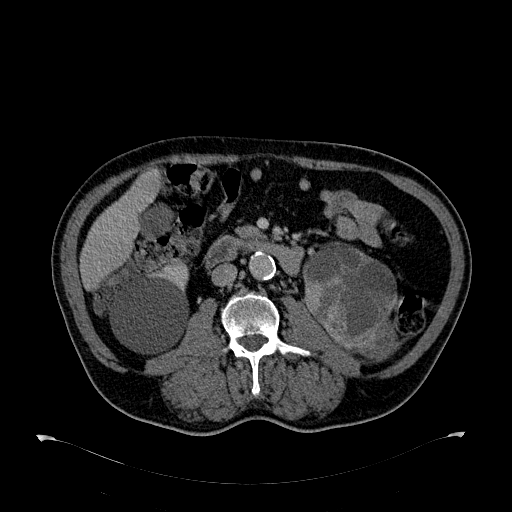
Contrast-enhanced CT (venous phase), axial slice, soft-tissue window, mean of 3 thin slices.
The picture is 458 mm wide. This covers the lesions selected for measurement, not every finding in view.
A left renal mass is seen (111 × 76 mm).
Pathology of the left renal mass: clear cell renal cell carcinoma.